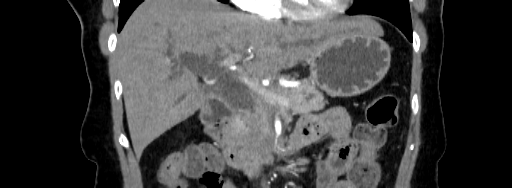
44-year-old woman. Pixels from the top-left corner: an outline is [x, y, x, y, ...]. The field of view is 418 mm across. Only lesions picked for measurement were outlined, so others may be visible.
A pancreatic head mass (part 1 of 2) is seen (43 mm in long axis); outline [253, 107, 267, 107, 267, 119, 269, 123, 267, 126, 270, 130, 266, 137, 258, 140, 245, 140, 242, 143, 231, 143, 227, 141, 232, 138, 231, 131, 233, 125, 229, 124, 231, 123, 233, 118, 242, 114, 240, 110, 249, 110]. Pancreatic head mass (part 2 of 2): 14 × 2 mm; outline [246, 148, 249, 148, 251, 150, 259, 150, 242, 150, 245, 150].
The pancreatic head mass proved to be pancreatic ductal adenocarcinoma.
Coronal reformat of an arterial-phase CT, soft-tissue window.